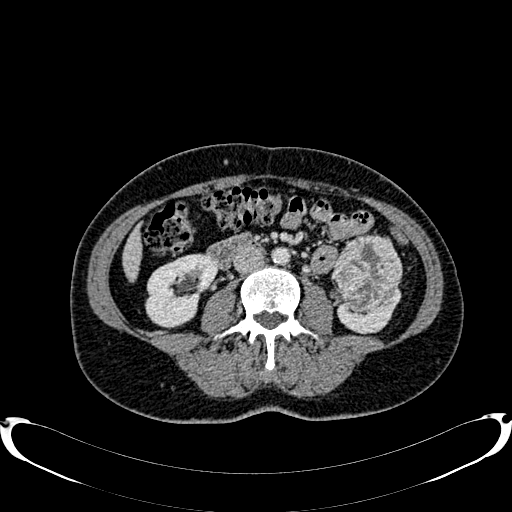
Picture 1: Axial slice of a venous-phase CT, soft-tissue window (W 350, L 50).
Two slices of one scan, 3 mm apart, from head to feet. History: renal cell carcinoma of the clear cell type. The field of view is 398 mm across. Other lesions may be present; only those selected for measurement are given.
Selected for measurement:
- Left renal mass: 62 × 51 mm, about 90 HU
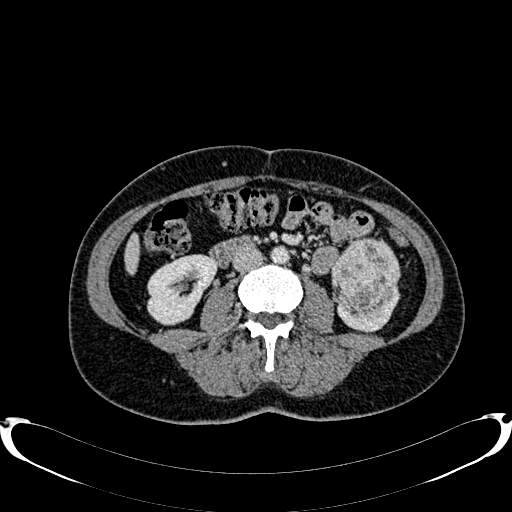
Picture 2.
- Left renal mass: 56 × 49 mm, about 100 HU